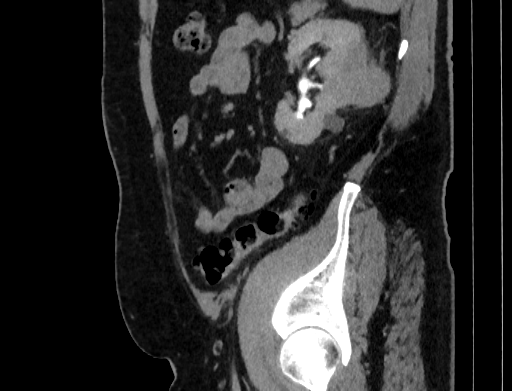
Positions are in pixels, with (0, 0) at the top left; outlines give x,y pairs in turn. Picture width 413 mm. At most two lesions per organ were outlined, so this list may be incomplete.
- Tumor in the left kidney: 63 × 56 mm; outline (347,42,368,43,368,63,383,68,388,73,390,81,388,93,374,105,330,106,321,105,318,98,322,82,324,79,323,74,316,71,316,66,322,60,321,56,328,51,331,46,337,43)
Tissue diagnosis of the tumor in the left kidney: clear cell renal cell carcinoma.
Delayed-phase CT, sagittal reformat, soft-tissue window (W 350, L 50).